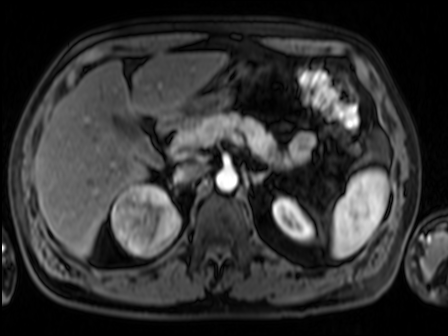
Picture 1: Post-contrast fat-suppressed T1-weighted MRI, axial slice.
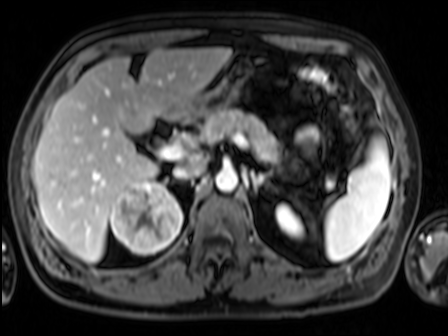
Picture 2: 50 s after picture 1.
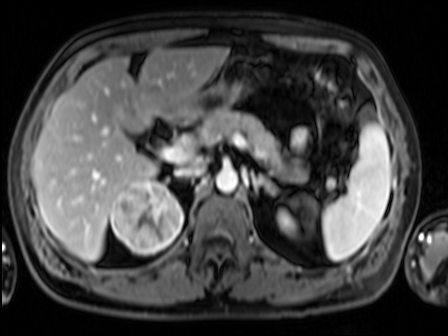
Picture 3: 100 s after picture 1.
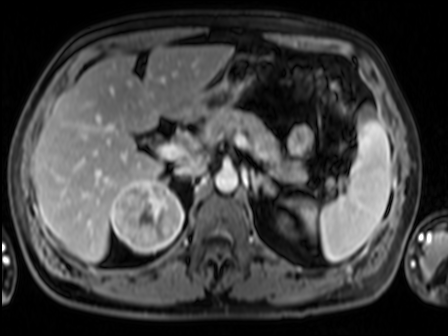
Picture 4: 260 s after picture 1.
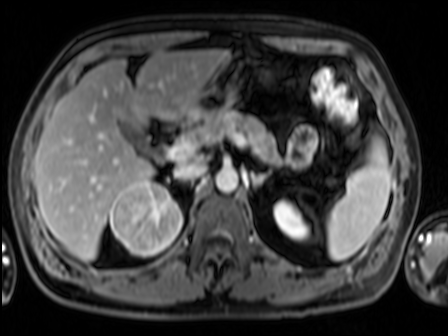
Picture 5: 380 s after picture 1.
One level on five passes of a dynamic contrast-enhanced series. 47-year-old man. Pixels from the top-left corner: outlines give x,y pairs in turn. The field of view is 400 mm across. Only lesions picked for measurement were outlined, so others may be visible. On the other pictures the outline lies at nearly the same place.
A right renal mass is seen (6.5 cm in long axis); outline (139,183,153,183,162,186,171,195,181,216,179,232,173,241,163,248,149,253,134,251,124,245,115,234,109,217,116,196,124,188).
Signal of the right renal mass, relative to picture 1: 1.3× on picture 2, 1.3× on picture 3, 1.2× on picture 4 and 1.2× on picture 5.
The right renal mass proved to be renal cell carcinoma of the clear cell type.